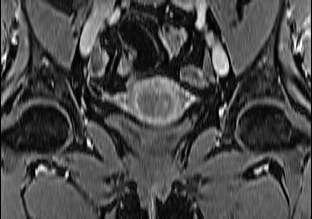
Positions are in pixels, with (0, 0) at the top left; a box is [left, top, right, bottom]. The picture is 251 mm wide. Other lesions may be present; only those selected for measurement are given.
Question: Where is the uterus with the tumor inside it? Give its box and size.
Answer: Box [126, 77, 185, 126], 48 × 42 mm.
Pathology of the tumor in the uterus: endometrioid adenocarcinoma of the endometrium.
Coronal reformat of a post-contrast fat-suppressed T1-weighted MRI.